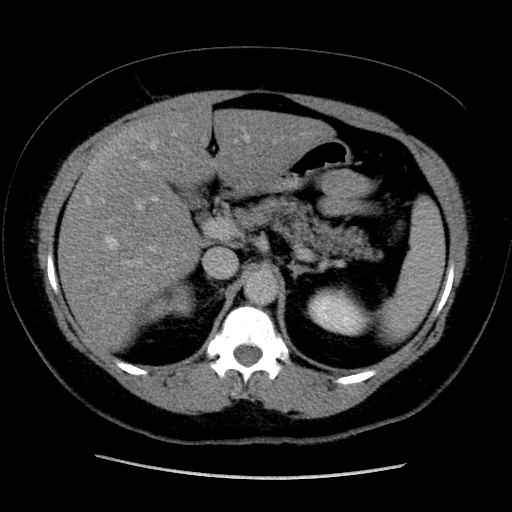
Picture 1: Axial slice of a contrast-enhanced CT (delayed phase), soft-tissue window (W 300, L 70).
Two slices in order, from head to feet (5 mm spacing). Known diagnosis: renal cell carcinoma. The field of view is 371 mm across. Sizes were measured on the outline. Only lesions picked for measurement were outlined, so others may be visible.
- Outer part of the right renal mass: 24 × 18 mm
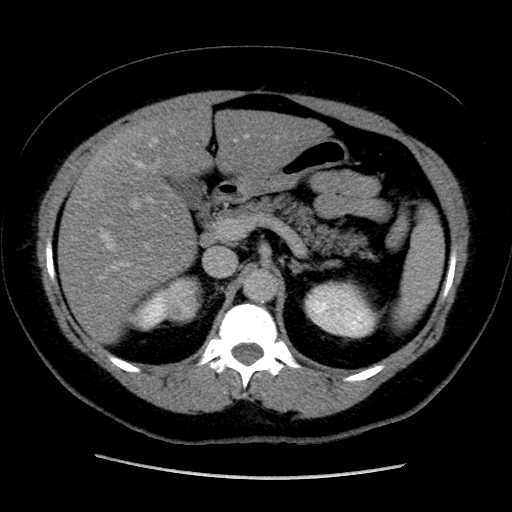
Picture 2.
- Right renal mass: 35 mm in long axis, about 90 HU